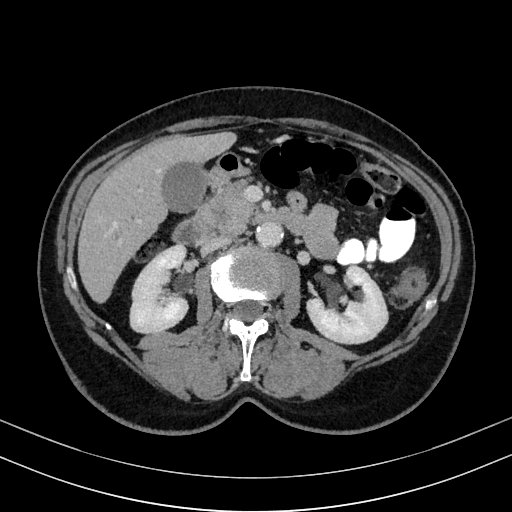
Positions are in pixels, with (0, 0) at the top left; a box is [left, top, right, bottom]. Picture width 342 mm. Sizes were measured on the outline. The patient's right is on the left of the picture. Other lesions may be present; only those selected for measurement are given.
Measured lesion:
- Tumor in the head of the pancreas: 1.6 cm in long axis, averaging 60 HU; box [209, 204, 229, 223]
Pathology of the tumor in the head of the pancreas: ductal adenocarcinoma of the pancreas.
Venous-phase CT, axial slice, soft-tissue window (W 350, L 50).